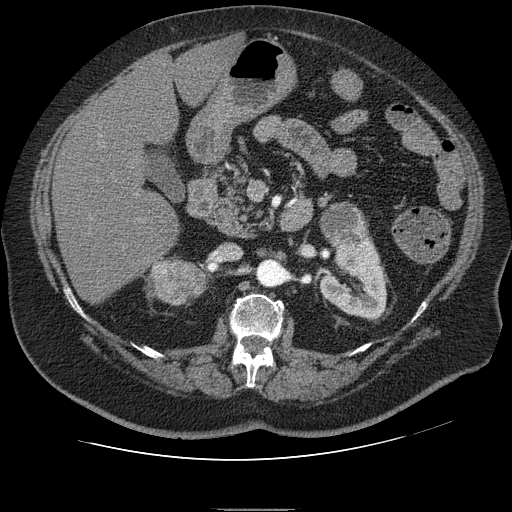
Picture 1: Contrast-enhanced CT, axial slice, soft-tissue window (W 400, L 40).
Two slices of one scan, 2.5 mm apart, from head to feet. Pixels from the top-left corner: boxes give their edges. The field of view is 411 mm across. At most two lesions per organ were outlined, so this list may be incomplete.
[{"finding": "mass in the right kidney", "details": "47 mm in long axis, mean 70 HU", "box": "(left=150, top=257, right=207, bottom=304)"}]
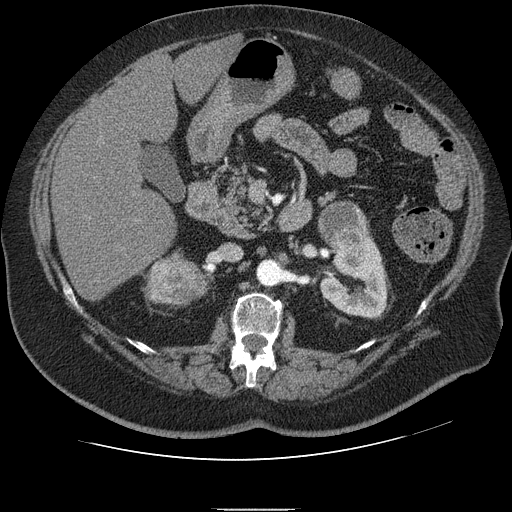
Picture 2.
[{"finding": "mass in the right kidney", "details": "48 × 39 mm, mean 65 HU", "box": "(left=151, top=250, right=207, bottom=305)"}]
Tissue diagnosis of the mass in the right kidney: clear cell renal cell carcinoma.